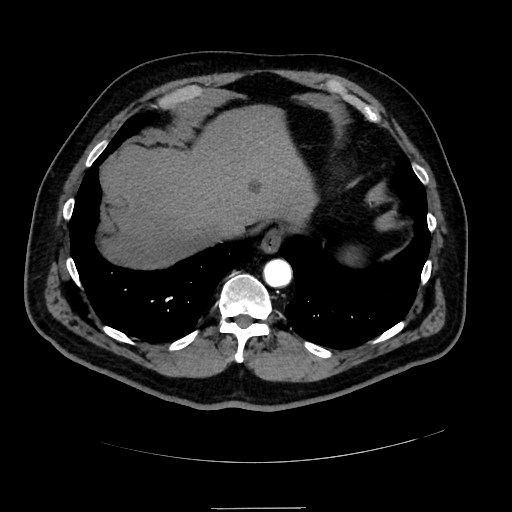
Picture 1: Axial slice of an arterial-phase CT, soft-tissue window (W 360, L 60).
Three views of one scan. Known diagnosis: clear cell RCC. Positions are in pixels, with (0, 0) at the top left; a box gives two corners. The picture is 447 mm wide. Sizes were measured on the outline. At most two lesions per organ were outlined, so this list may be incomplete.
Measured lesion: The picture shows a hepatic lesion, 15 mm in long axis, about 20 HU; box x1=247 y1=178 x2=262 y2=193.
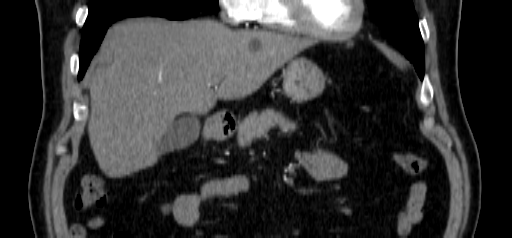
Picture 2: Contrast-enhanced CT (arterial phase), coronal reformat, soft-tissue window (W 360, L 60).
A hepatic lesion is seen (16 × 13 mm, mean 15 HU); box x1=247 y1=37 x2=262 y2=53.
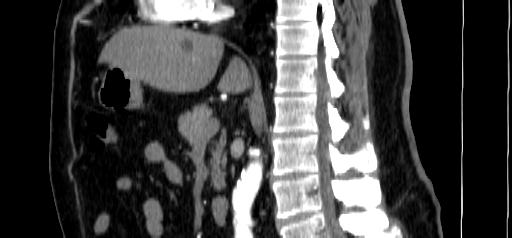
Picture 3: Sagittal reformat of an arterial-phase CT, soft-tissue window (W 360, L 60).
The picture shows a hepatic lesion, 15 mm in long axis, mean 20 HU; box x1=178 y1=37 x2=193 y2=53.
Over the whole scan the hepatic lesion measures 15 × 14 mm across and 15 mm from top to bottom, about 1.3 mL.